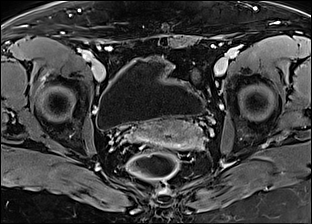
Axial slice of a post-contrast fat-suppressed T1-weighted MRI.
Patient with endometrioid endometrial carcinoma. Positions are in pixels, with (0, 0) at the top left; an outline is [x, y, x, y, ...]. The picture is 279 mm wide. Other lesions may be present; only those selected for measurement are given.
Uterus: 53 × 21 mm; outline [161, 120, 179, 120, 191, 125, 195, 134, 187, 143, 168, 143, 143, 138, 137, 135, 137, 129, 142, 124].